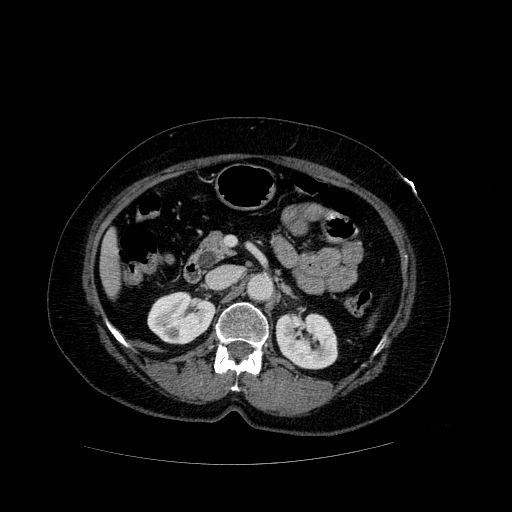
Picture 1: Contrast-enhanced CT (venous phase), axial slice, soft-tissue window (W 400, L 90).
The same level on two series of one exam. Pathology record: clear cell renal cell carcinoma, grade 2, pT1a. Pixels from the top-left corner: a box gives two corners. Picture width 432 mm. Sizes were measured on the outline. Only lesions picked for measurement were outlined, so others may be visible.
FINDINGS: Mass in the right kidney: 12 × 11 mm, about 85 HU; box x1=167 y1=328 x2=180 y2=340.
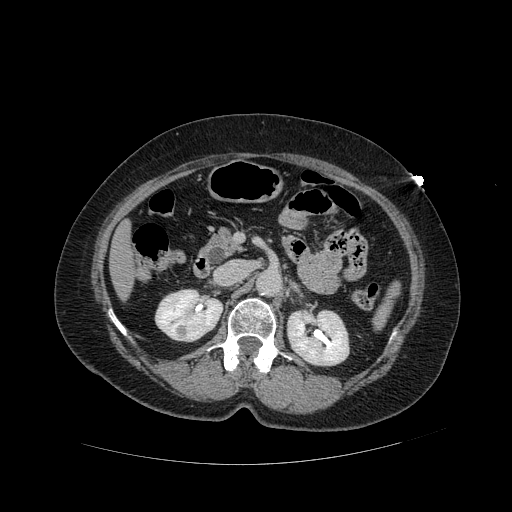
Picture 2: Contrast-enhanced CT (delayed phase), axial slice, soft-tissue window (W 400, L 50).
FINDINGS: The picture shows a mass in the right kidney, 12 mm in long axis, mean 90 HU; box x1=175 y1=324 x2=186 y2=336.
Mean attenuation of the mass in the right kidney: 85 HU on picture 1 (venous phase) and 90 HU on picture 2 (delayed phase).